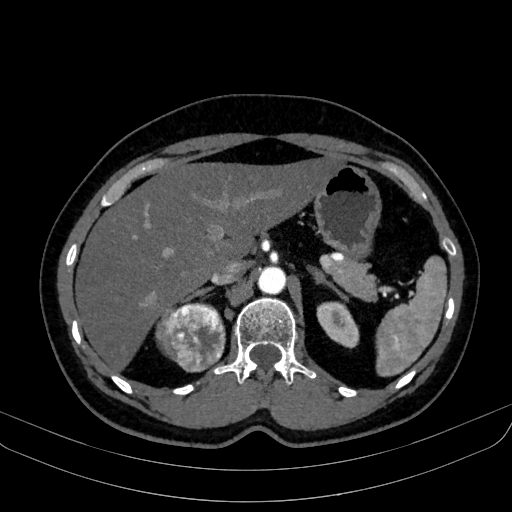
Picture 1: Arterial-phase CT, axial slice, soft-tissue window (W 400, L 90).
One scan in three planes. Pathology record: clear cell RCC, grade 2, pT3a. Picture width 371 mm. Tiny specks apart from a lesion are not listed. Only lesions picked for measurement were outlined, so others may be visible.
Measured lesion:
- Right renal mass: 52 mm in long axis, averaging 110 HU
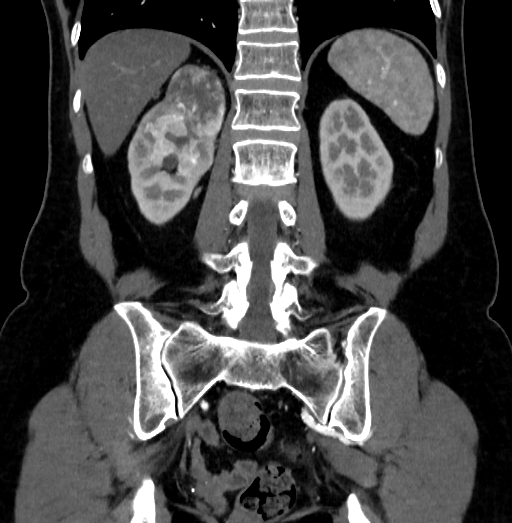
Picture 2: Contrast-enhanced CT (arterial phase), coronal reformat, soft-tissue window (W 400, L 90).
- Outer part of the mass in the right kidney: 8 × 3 mm
- Right renal mass: 56 mm in long axis, averaging 75 HU
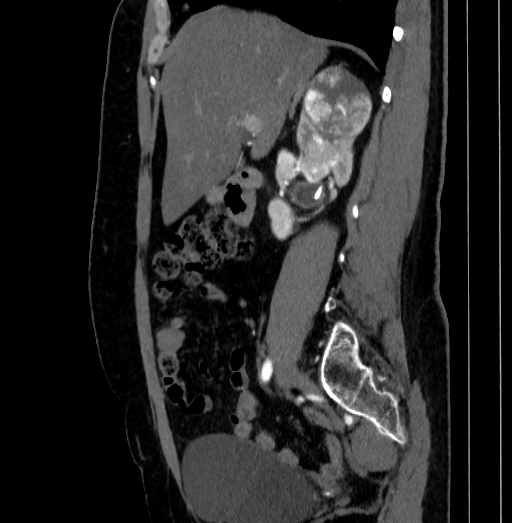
Picture 3: Contrast-enhanced CT (arterial phase), sagittal reformat, soft-tissue window (W 400, L 90).
- Mass in the right kidney: 38 × 26 mm, about 155 HU
- Right renal mass: 54 × 48 mm, about 90 HU
In three dimensions the right renal mass is 52 × 46 × 53 mm (long axis, short axis, height), with a volume near 59 mL.